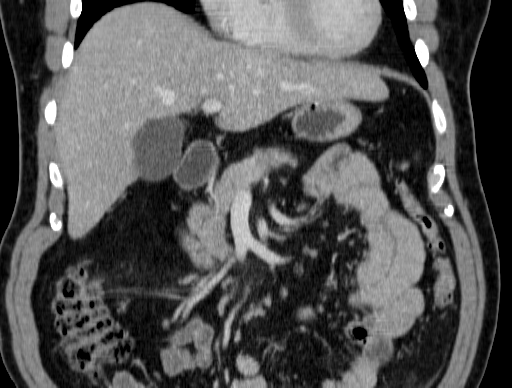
Coronal reformat of a contrast-enhanced CT, soft-tissue window.
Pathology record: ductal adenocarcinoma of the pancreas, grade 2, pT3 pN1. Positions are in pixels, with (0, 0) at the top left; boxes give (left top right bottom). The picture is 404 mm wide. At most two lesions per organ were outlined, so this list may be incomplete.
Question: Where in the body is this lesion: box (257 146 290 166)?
Answer: Pancreatic body mass, 30 × 19 mm.